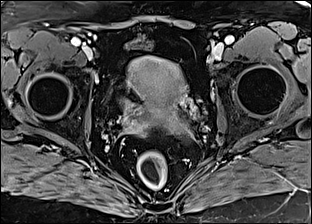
Picture 1: Post-contrast fat-suppressed T1-weighted MRI, axial slice.
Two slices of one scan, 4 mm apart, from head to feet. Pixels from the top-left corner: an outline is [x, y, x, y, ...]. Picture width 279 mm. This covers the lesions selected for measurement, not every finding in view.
The tumor-bearing uterus is seen (6.1 cm in long axis); outline [151, 55, 169, 60, 179, 65, 185, 78, 184, 91, 159, 121, 148, 117, 143, 101, 126, 80, 129, 62, 136, 57].
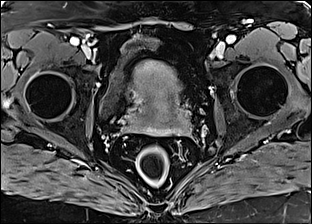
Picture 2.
The tumor-bearing uterus is seen (6.8 × 4.0 cm); outline [143, 60, 157, 60, 172, 67, 180, 81, 176, 108, 179, 125, 175, 128, 145, 126, 141, 123, 140, 118, 144, 103, 135, 85, 133, 72, 136, 64].
Pathology of the tumor in the uterus: endometrioid adenocarcinoma of the endometrium.